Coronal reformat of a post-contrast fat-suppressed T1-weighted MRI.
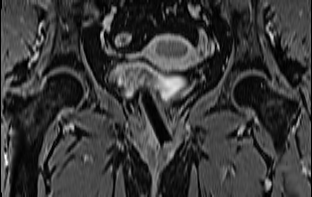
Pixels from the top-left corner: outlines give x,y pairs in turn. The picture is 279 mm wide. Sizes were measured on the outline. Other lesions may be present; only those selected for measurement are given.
[{"finding": "uterus with the tumor inside it", "details": "5.0 × 3.4 cm", "outline": "(157,34,178,34,188,40,197,52,183,66,165,71,152,64,142,50)"}]
The tumor in the uterus proved to be endometrioid endometrial carcinoma.